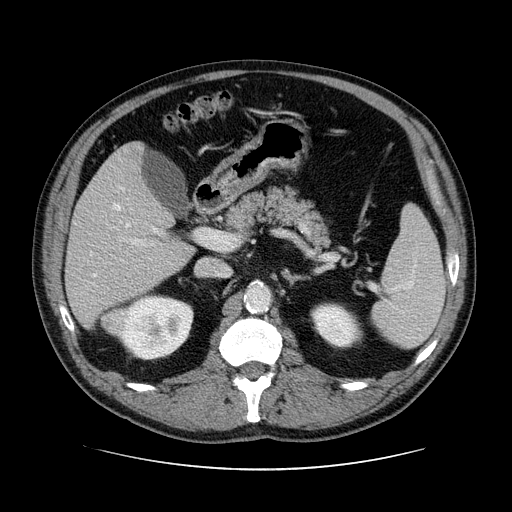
Picture 1: Contrast-enhanced CT, axial slice, soft-tissue window.
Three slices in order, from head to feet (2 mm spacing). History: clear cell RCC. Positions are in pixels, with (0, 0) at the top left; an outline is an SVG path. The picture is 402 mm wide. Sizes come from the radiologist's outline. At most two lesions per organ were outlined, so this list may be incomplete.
A mass in the right kidney is seen (22 × 19 mm); outline M121 309L126 313L125 327L119 333H111L103 328L101 317L109 311Z.
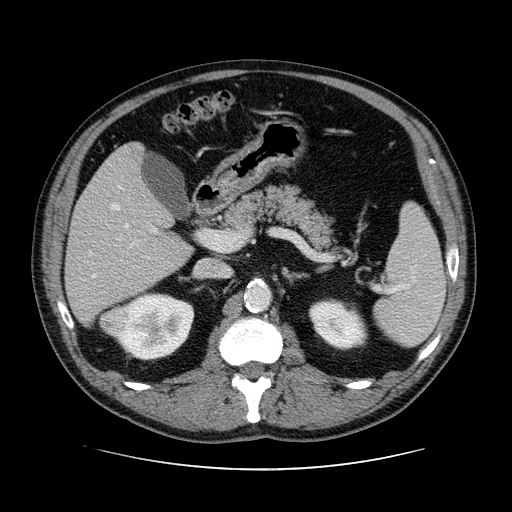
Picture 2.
A mass in the right kidney is seen (24 × 21 mm); outline M121 307L125 309L127 313L126 326L122 332L117 334L108 333L101 326L100 317L103 313L113 308Z.
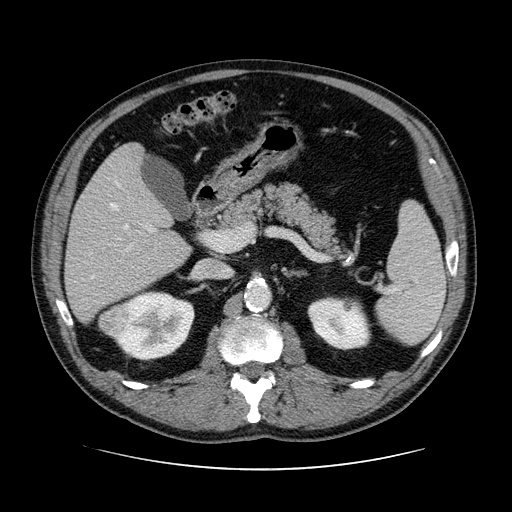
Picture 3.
A mass in the right kidney is seen (26 mm in long axis); outline M114 306H123L128 314L129 319L126 328L123 332L115 335L107 334L100 328L98 323L100 315Z.